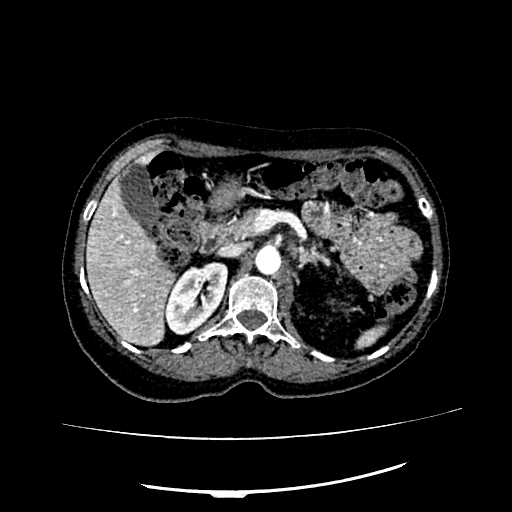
Picture 1: Axial slice of a contrast-enhanced CT, soft-tissue window (W 300, L 70).
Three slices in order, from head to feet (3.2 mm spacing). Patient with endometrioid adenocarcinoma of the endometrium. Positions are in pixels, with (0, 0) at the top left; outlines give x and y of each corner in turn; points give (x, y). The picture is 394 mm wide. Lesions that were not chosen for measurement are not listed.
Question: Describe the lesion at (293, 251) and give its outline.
Answer: Edge of the retroperitoneal lesion, 12 mm in long axis; <outline>291 244 296 244 297 249 297 255 294 258 292 257 289 251 289 246</outline>.
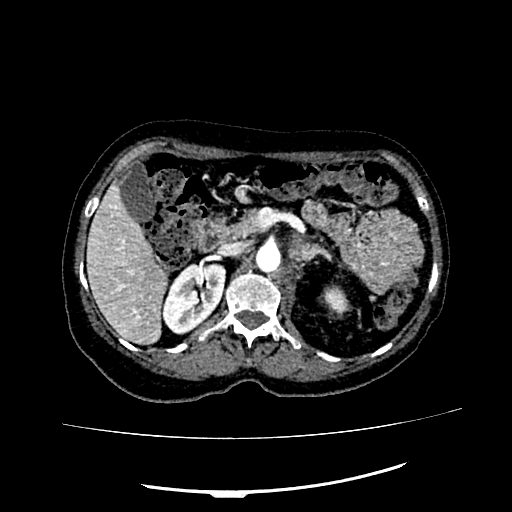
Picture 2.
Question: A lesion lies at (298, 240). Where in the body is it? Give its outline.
Answer: Retroperitoneal lesion, 20 × 10 mm, averaging 75 HU; <outline>294 234 300 238 302 244 302 251 300 258 298 259 293 259 290 257 290 253 293 243 292 239</outline>.
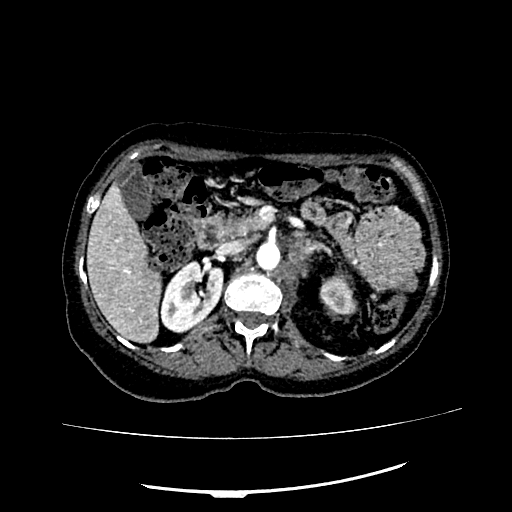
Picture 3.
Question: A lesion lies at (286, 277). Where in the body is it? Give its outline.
Answer: Edge of the retroperitoneal mass, 22 mm in long axis; <outline>286 262 295 265 298 276 296 285 290 289 287 288 282 281 272 276 272 272</outline>.
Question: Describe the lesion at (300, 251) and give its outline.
Answer: Retroperitoneal lesion, 36 mm in long axis, mean 55 HU; <outline>294 232 302 232 303 246 309 262 308 272 304 277 301 276 293 265 289 255 289 241</outline>.